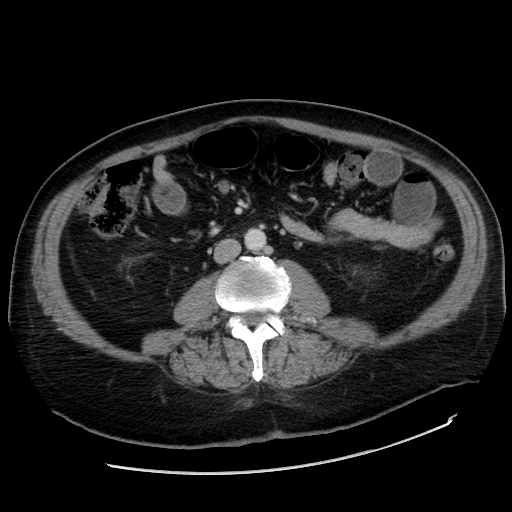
Picture 1: Contrast-enhanced CT, axial slice, soft-tissue window.
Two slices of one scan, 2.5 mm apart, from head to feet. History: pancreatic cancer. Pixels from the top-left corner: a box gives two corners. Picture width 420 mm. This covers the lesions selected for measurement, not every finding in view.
FINDINGS: A mesenteric lymph node is seen (10 mm in short axis); box x1=218 y1=180 x2=229 y2=192.
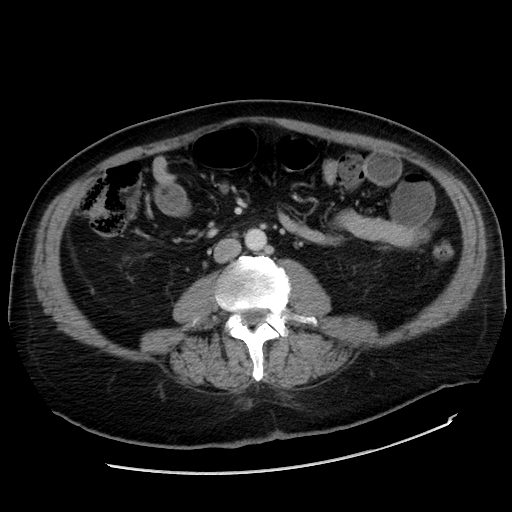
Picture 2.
FINDINGS: A mesenteric lymph node is seen (10 × 9 mm); box x1=219 y1=182 x2=229 y2=193.